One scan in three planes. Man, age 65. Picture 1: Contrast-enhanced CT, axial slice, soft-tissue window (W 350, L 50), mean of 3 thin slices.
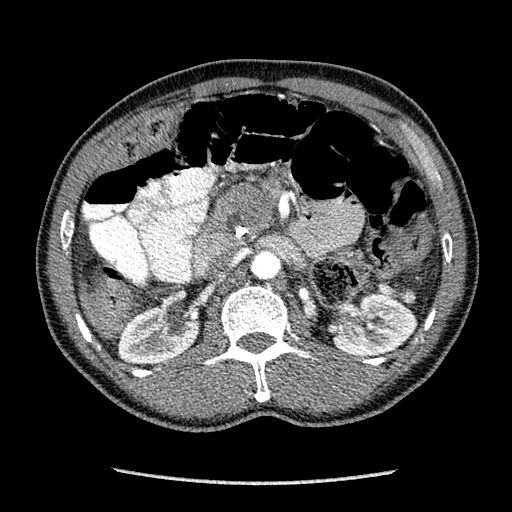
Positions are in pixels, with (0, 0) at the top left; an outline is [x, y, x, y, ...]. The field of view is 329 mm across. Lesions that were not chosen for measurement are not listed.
FINDINGS: The picture shows a tumor in the pancreas, 44 × 38 mm, mean 90 HU; outline [244, 179, 258, 182, 272, 193, 277, 203, 277, 214, 269, 233, 259, 242, 250, 245, 238, 245, 229, 241, 221, 232, 216, 220, 216, 212, 217, 215, 218, 207, 228, 191].
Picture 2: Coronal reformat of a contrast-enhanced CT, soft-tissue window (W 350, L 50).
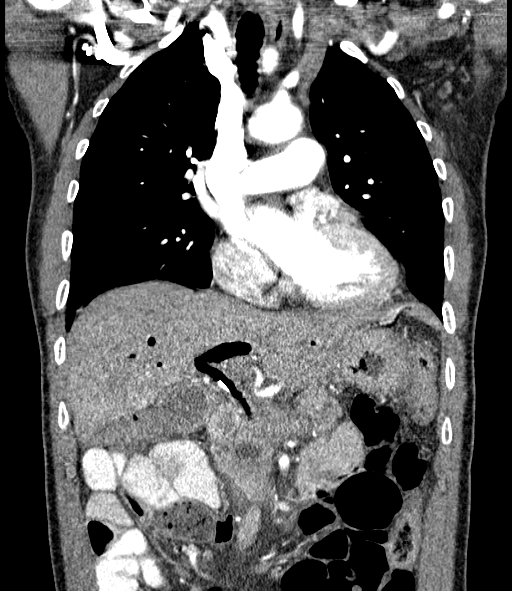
FINDINGS: The picture shows a tumor in the pancreas, 44 mm in long axis, averaging 65 HU; outline [217, 445, 271, 445, 276, 454, 277, 471, 264, 488, 265, 492, 242, 492, 233, 489, 229, 478, 222, 472].
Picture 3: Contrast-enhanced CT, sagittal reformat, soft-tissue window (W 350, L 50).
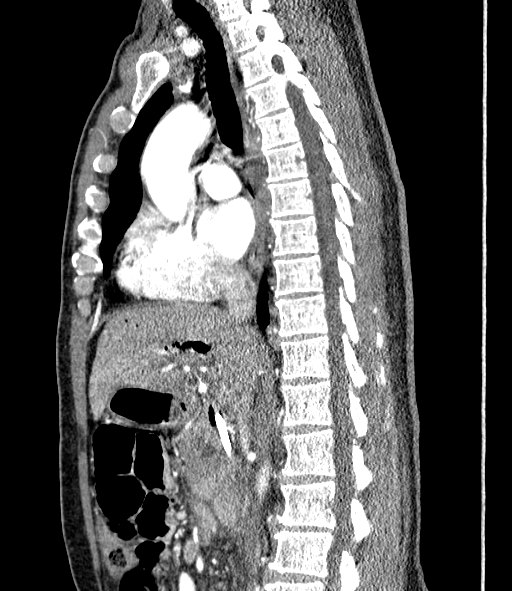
FINDINGS: A tumor in the pancreas is seen (47 × 31 mm, averaging 80 HU); outline [191, 445, 242, 445, 246, 449, 242, 453, 245, 461, 236, 477, 220, 489, 221, 492, 191, 492, 193, 489, 186, 483, 183, 469, 173, 453].
Whole tumor in the pancreas: 45 × 38 × 30 mm (long axis, short axis, height); volume about 28 mL.